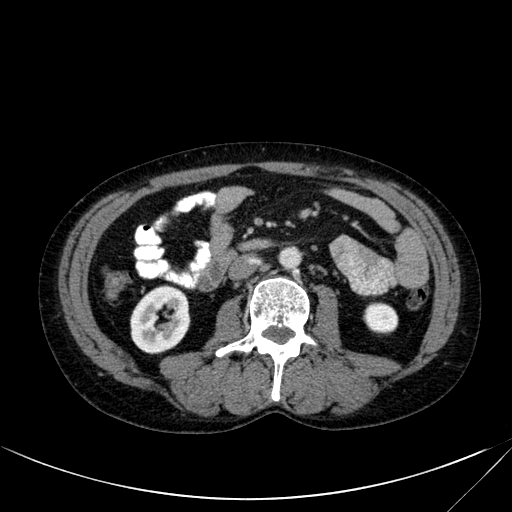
Axial slice of a contrast-enhanced CT, soft-tissue window (W 350, L 50).
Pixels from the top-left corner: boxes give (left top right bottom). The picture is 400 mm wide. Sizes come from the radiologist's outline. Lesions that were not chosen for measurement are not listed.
The picture shows a retroperitoneal lymph node, 11 × 6 mm; box (259 263 271 271).